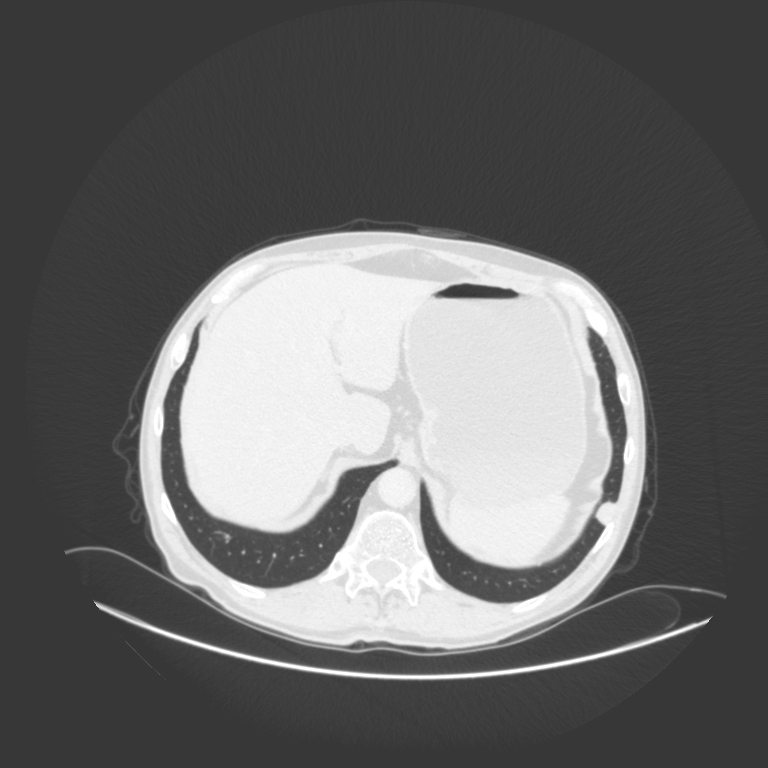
Picture 1: Axial slice of a CT, lung window.
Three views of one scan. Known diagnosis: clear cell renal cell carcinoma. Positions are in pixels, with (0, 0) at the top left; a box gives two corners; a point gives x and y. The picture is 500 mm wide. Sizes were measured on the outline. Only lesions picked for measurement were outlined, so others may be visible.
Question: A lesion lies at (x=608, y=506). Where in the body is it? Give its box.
Answer: Lesion in the left lung (no. 1), 1.6 × 1.2 cm; box x1=595 y1=502 x2=616 y2=524.
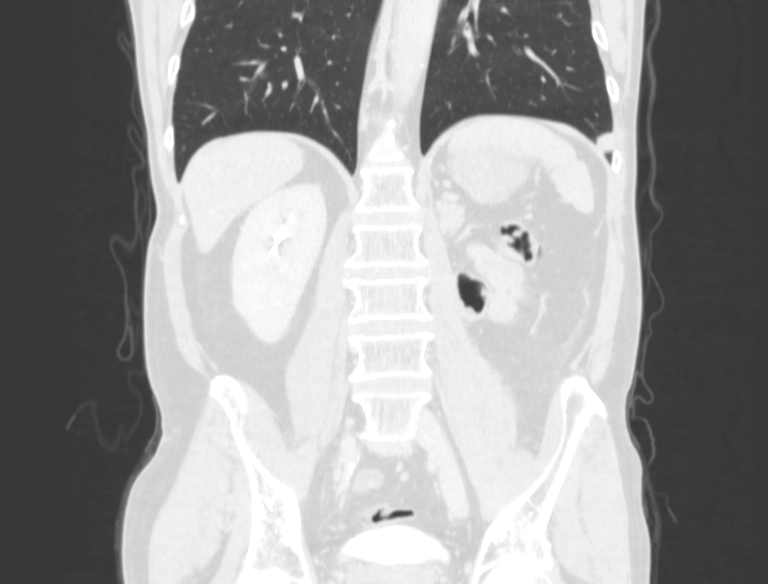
Picture 2: Coronal reformat of a CT, lung window.
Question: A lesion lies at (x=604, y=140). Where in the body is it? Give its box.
Answer: Lesion in the left lung (no. 1), 1.5 × 1.4 cm; box x1=596 y1=132 x2=616 y2=153.
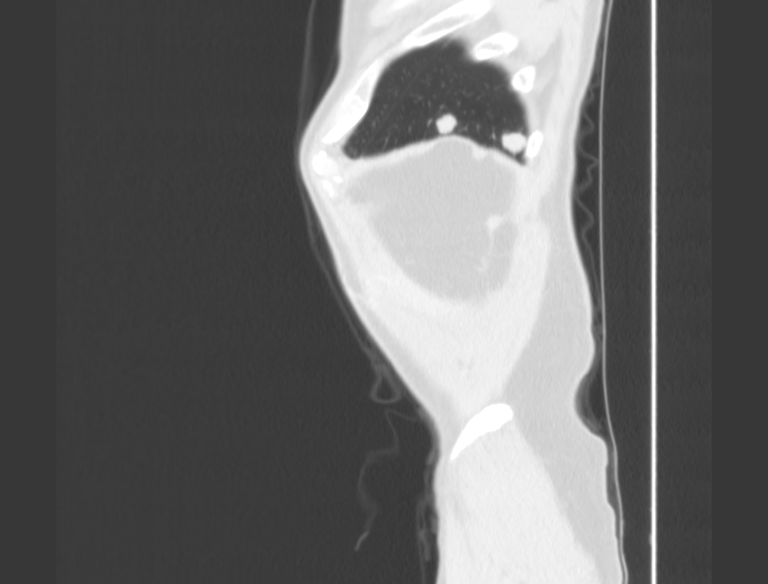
Picture 3: CT, sagittal reformat, lung window (W 1500, L −600).
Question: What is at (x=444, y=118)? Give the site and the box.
Answer: Lesion in the left lung (no. 2), 1.5 × 1.2 cm; box x1=436 y1=114 x2=456 y2=133.
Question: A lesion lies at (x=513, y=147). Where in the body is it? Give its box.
Answer: Lesion in the left lung (no. 1), 1.7 × 1.5 cm; box x1=502 y1=132 x2=524 y2=153.
In three dimensions the lesion in the left lung (no. 1) is 1.6 × 1.2 cm across and 1.4 cm from top to bottom, with a volume near 1.5 mL.